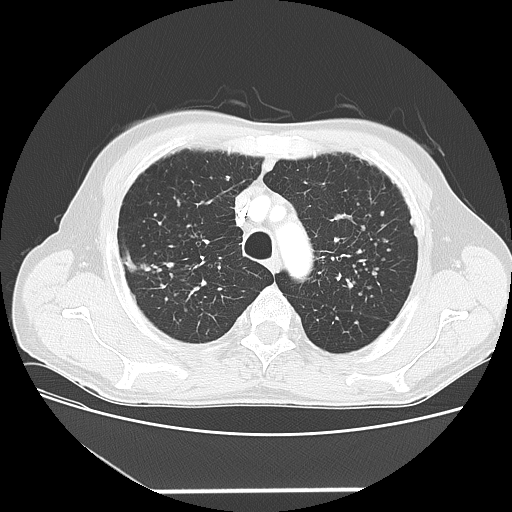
Axial slice of a CT through the chest, lung window.
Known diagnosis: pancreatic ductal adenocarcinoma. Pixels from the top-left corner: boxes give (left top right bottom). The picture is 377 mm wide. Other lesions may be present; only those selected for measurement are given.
Measured lesion: A right lung metastasis is seen (9 mm in long axis); box (126 260 135 271).